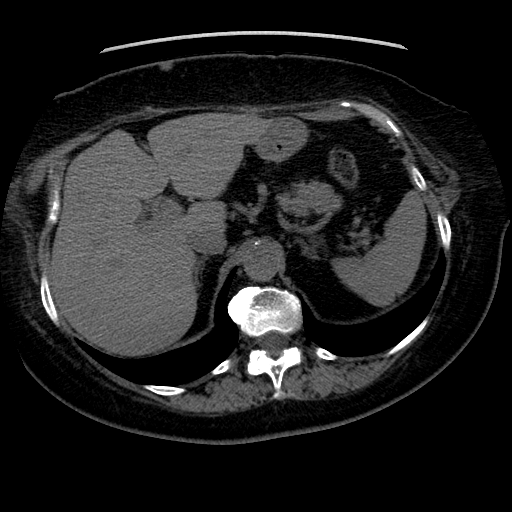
Picture 1: CT, axial slice, soft-tissue window.
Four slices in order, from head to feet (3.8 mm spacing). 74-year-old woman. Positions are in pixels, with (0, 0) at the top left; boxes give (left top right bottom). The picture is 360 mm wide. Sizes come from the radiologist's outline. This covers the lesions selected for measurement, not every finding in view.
FINDINGS: A mass in the left adrenal gland is seen (2.2 × 1.8 cm); box (295 234 326 258).
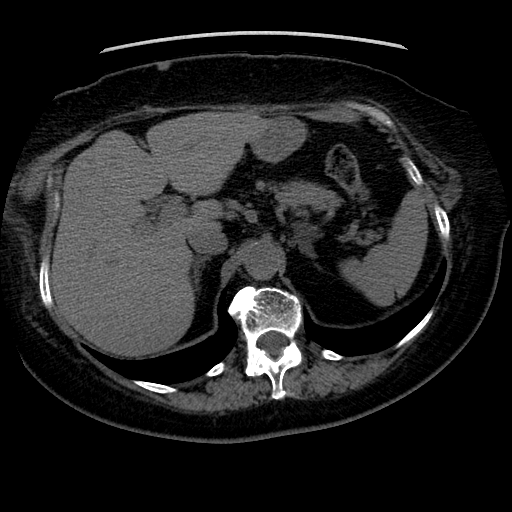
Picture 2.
FINDINGS: A mass in the left adrenal gland is seen (3.0 cm in long axis); box (291 219 324 257).
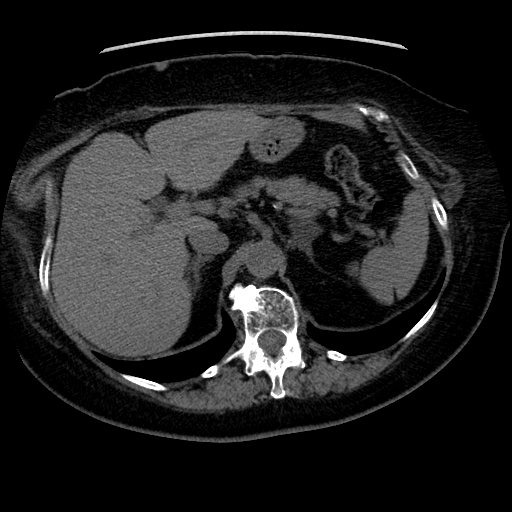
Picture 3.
FINDINGS: A mass in the left adrenal gland is seen (3.0 × 2.4 cm); box (289 218 323 255).
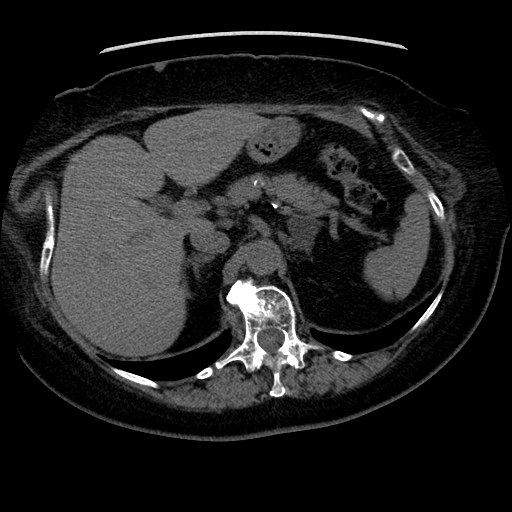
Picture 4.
FINDINGS: The picture shows a mass in the left adrenal gland, 2.9 cm in long axis; box (287 216 322 254).